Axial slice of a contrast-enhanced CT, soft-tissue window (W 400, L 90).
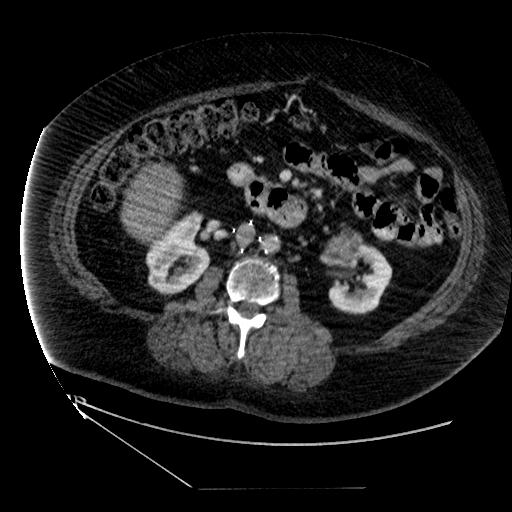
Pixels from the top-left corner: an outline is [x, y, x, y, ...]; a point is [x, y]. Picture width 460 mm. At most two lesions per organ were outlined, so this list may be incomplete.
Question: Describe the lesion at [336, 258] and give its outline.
Answer: Tumor in the left kidney, 43 mm in long axis; outline [349, 227, 361, 234, 362, 240, 359, 252, 351, 264, 332, 266, 321, 262, 320, 256, 327, 242, 339, 230].
Tissue diagnosis of the tumor in the left kidney: clear cell RCC.